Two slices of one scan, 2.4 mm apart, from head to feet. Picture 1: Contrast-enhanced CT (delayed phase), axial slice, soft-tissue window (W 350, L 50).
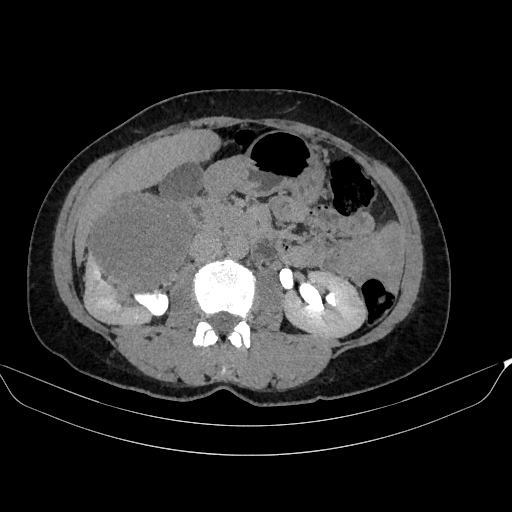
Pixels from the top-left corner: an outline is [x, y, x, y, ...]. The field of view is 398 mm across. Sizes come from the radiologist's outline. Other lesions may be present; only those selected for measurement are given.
Mass in the right kidney: 8.4 cm in long axis, about 40 HU; outline [142, 193, 162, 197, 180, 204, 193, 218, 193, 235, 186, 254, 174, 272, 156, 285, 136, 288, 105, 276, 92, 255, 89, 239, 93, 220, 102, 205, 118, 195].
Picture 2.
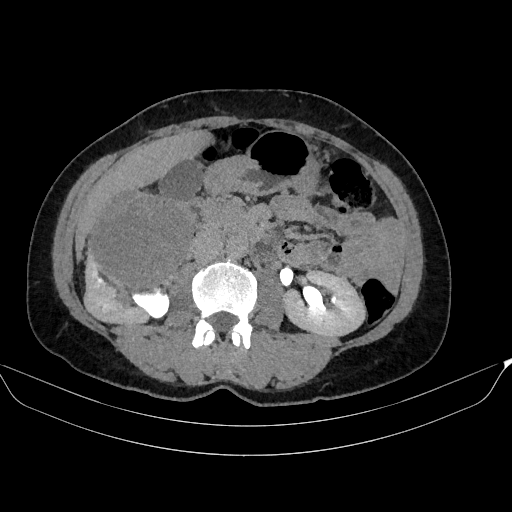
The picture shows a mass in the right kidney, 8.4 × 7.7 cm, about 45 HU; outline [140, 191, 174, 201, 182, 205, 193, 219, 192, 238, 184, 258, 165, 280, 155, 285, 136, 287, 119, 282, 100, 271, 91, 254, 89, 235, 94, 216, 107, 198, 118, 192].
The mass in the right kidney proved to be clear cell RCC.